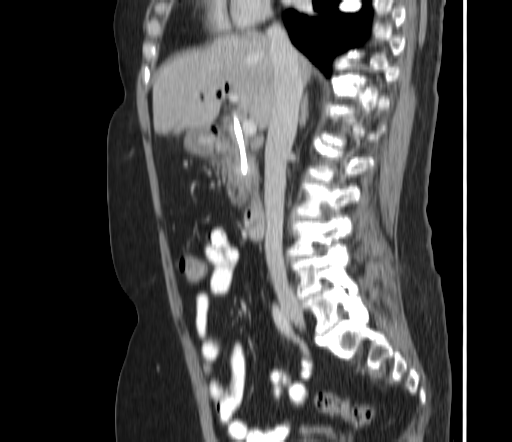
Contrast-enhanced CT, sagittal reformat, soft-tissue window (W 400, L 40).
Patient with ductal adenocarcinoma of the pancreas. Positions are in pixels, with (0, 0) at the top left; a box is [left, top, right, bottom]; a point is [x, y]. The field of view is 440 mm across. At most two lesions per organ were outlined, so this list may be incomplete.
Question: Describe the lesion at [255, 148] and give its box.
Answer: Retroperitoneal lymph node, 1.0 cm in short axis, about 75 HU; box [250, 137, 263, 150].